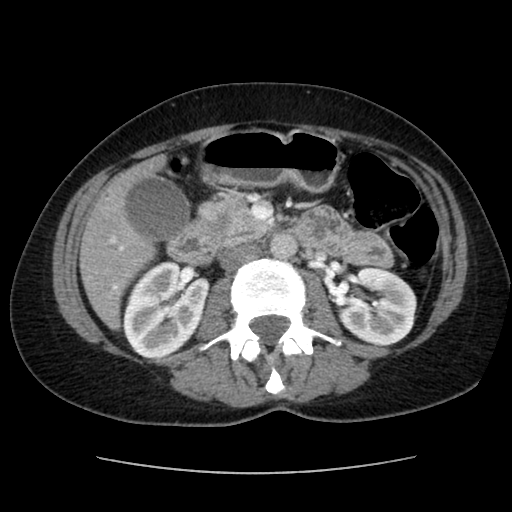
Picture 1: Axial slice of a contrast-enhanced CT, soft-tissue window.
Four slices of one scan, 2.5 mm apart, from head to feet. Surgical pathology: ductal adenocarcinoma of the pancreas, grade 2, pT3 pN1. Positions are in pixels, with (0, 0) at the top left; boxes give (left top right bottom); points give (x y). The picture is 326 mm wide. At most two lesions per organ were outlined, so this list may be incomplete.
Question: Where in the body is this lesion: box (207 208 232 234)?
Answer: Mass in the head of the pancreas, 20 mm in long axis.
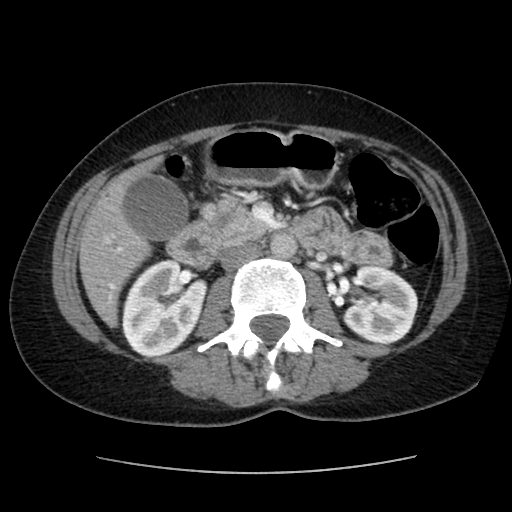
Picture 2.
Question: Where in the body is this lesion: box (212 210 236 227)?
Answer: Mass in the head of the pancreas, 16 mm in long axis.
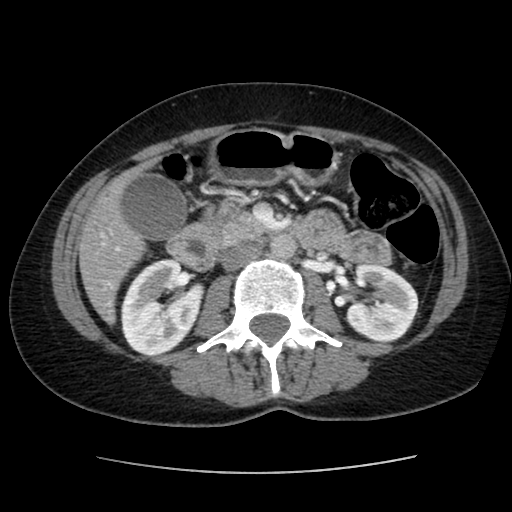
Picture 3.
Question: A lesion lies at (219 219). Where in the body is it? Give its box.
Answer: Outer part of the mass in the head of the pancreas, 12 × 8 mm; box (216 212 234 224).
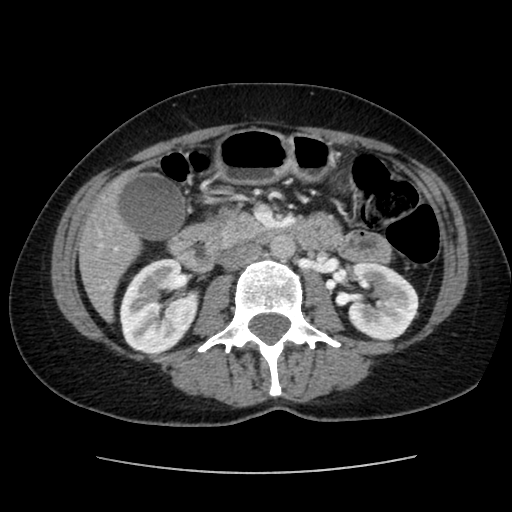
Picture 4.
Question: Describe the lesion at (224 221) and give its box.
Answer: Outer part of the mass in the head of the pancreas, 9 × 7 mm; box (220 213 232 223).